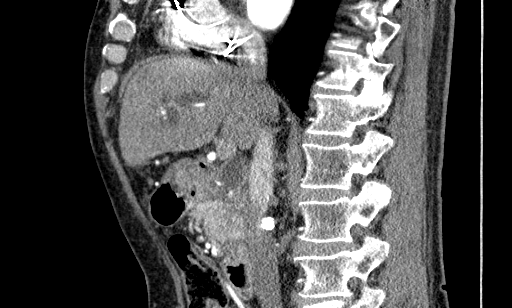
Arterial-phase CT, sagittal reformat, soft-tissue window.
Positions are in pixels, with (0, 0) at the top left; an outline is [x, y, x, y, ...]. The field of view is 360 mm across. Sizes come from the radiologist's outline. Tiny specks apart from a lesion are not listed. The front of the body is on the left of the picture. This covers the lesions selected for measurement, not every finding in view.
[{"finding": "mass in the head of the pancreas", "details": "38 × 36 mm", "outline": "[207, 195, 236, 195, 246, 197, 244, 200, 246, 204, 244, 211, 248, 216, 246, 217, 247, 221, 245, 222, 246, 226, 241, 231, 232, 231, 228, 236, 228, 238, 236, 240, 222, 243, 208, 234, 209, 233, 207, 232, 211, 229, 203, 226, 206, 224, 201, 218, 203, 214, 200, 213, 201, 211, 195, 209, 200, 203, 199, 201, 207, 197]"}]
The mass in the head of the pancreas proved to be ductal adenocarcinoma of the pancreas.